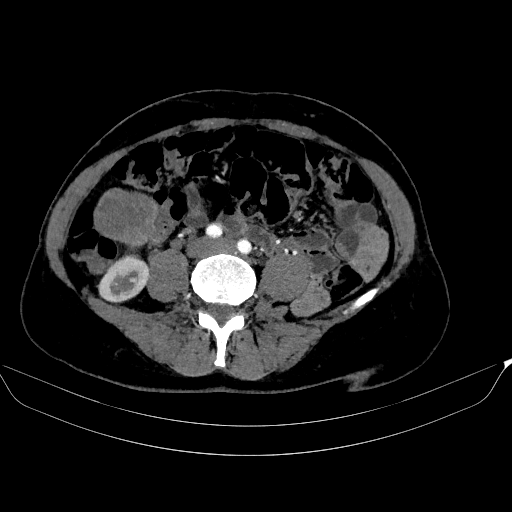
Picture 1: Contrast-enhanced CT (arterial phase), axial slice, soft-tissue window.
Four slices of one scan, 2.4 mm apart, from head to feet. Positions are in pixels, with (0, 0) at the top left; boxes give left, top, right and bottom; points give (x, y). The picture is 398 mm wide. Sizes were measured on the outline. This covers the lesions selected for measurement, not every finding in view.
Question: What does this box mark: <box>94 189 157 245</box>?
Answer: Tumor in the right kidney, 50 × 47 mm.
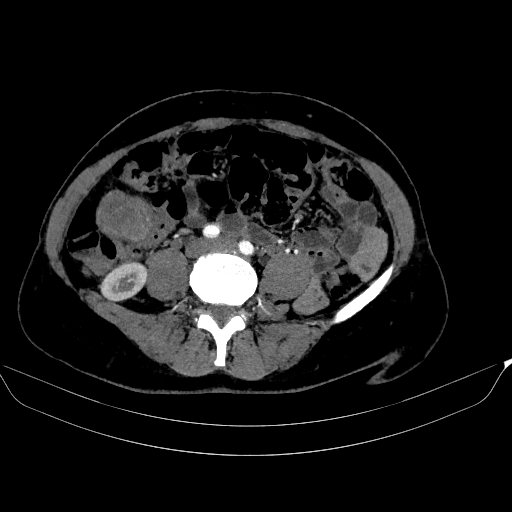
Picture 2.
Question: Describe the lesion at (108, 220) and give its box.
Answer: Outer part of the tumor in the right kidney, 46 mm in long axis; <box>96 190 153 241</box>.
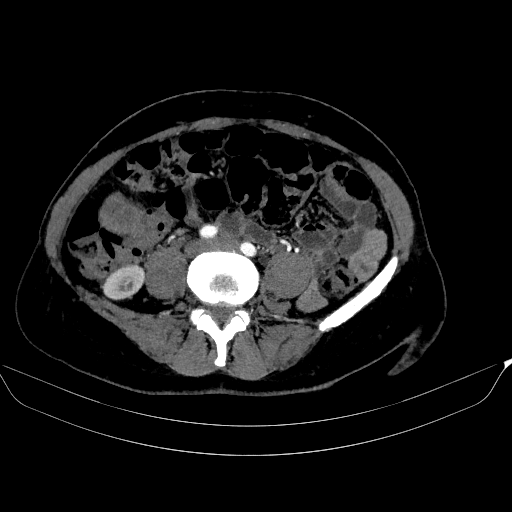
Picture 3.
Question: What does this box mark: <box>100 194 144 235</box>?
Answer: Edge of the tumor in the right kidney, 37 mm in long axis.
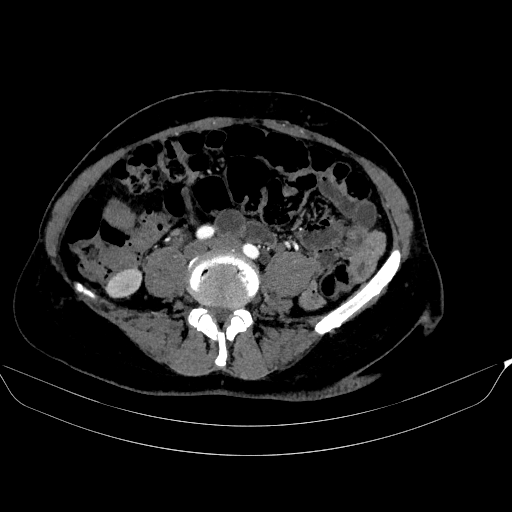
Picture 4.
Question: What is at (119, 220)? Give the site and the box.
Answer: Outer part of the tumor in the right kidney, 26 × 19 mm; <box>104 200 135 229</box>.
Pathology of the tumor in the right kidney: clear cell renal cell carcinoma.